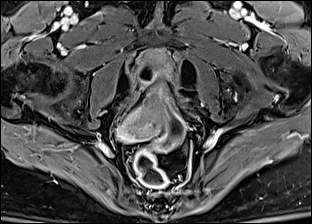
Oblique axial slice of a post-contrast fat-suppressed T1-weighted MRI.
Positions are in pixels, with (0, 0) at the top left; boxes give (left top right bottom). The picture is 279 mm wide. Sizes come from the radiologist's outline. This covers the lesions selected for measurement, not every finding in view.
- Edge of the uterus: 17 × 12 mm; box (136 121 153 137)